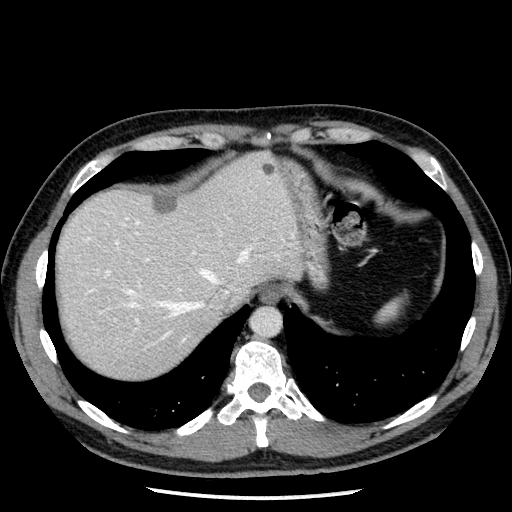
Picture 1: Axial slice of a venous-phase CT, soft-tissue window.
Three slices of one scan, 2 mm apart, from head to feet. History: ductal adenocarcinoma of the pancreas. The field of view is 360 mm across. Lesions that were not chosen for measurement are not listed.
Selected for measurement: A hepatic lesion is seen (20 × 17 mm).
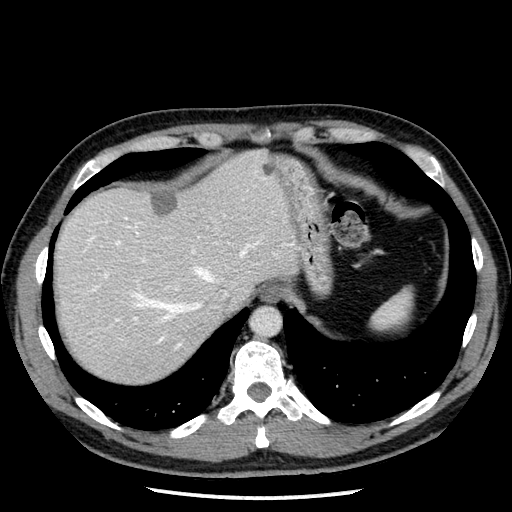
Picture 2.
Hepatic lesion: 22 × 20 mm.
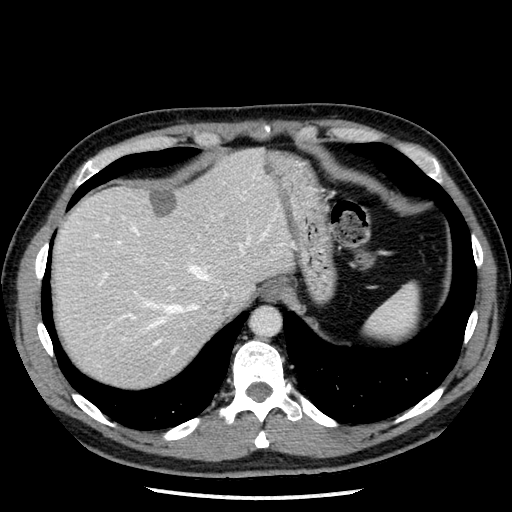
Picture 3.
A hepatic lesion is seen (22 × 21 mm).